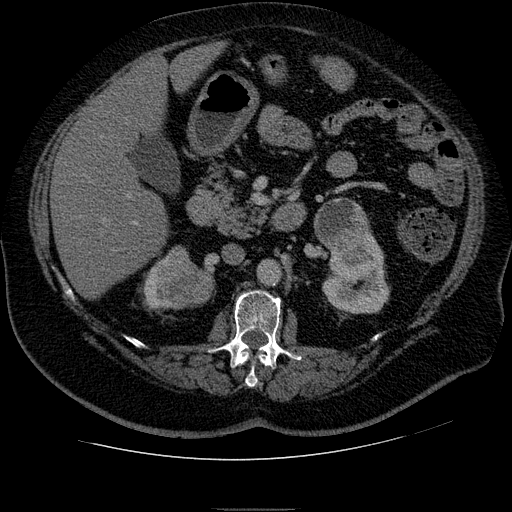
Picture 1: Axial slice of a contrast-enhanced CT, soft-tissue window.
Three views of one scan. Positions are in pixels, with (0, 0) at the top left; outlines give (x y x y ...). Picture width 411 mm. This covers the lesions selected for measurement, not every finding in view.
FINDINGS: Right renal mass: 48 × 40 mm; outline (176 259 185 260 210 274 214 281 210 298 201 305 172 308 165 305 158 283 158 271 162 263).
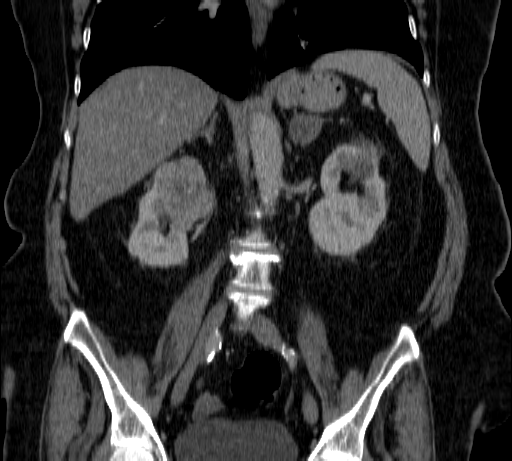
Picture 2: Contrast-enhanced CT, coronal reformat, soft-tissue window (W 450, L 110).
FINDINGS:
1. A right renal mass is seen (63 mm in long axis); outline (190 156 204 172 205 185 214 194 214 200 209 214 194 221 193 229 179 233 171 229 168 209 156 192 153 179 156 168 164 162).
2. A left adrenal mass is seen (32 × 26 mm); outline (296 112 306 112 309 115 317 115 323 119 319 132 306 145 300 145 289 138 289 128 291 121).
3. The outer part of the left renal mass is seen (21 × 15 mm); outline (364 144 373 147 377 150 375 163 365 164 353 150).
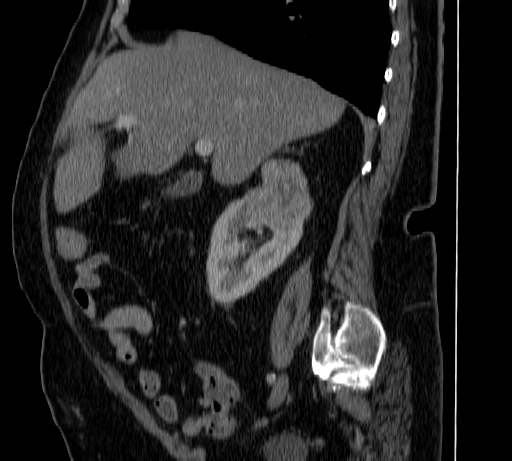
Picture 3: Contrast-enhanced CT, sagittal reformat, soft-tissue window (W 450, L 110).
FINDINGS: A right renal mass is seen (64 × 41 mm); outline (267 159 289 159 298 162 307 181 312 208 301 229 294 233 275 233 264 222 259 194 263 182 261 169).
Whole right renal mass: 48 × 40 mm across and 62 mm from top to bottom; volume about 60 mL.
IMPRESSION: Pathology of the right renal mass: clear cell RCC.